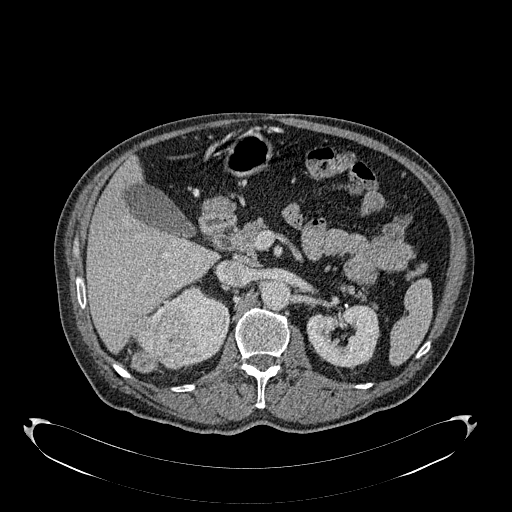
Axial slice of a contrast-enhanced CT (venous phase), soft-tissue window (W 400, L 40).
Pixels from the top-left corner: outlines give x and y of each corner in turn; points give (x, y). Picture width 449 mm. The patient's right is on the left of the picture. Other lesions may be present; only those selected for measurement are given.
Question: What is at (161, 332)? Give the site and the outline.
Answer: Mass in the right kidney (no. 1), 74 × 62 mm, averaging 90 HU; <outline>181 301 185 308 187 336 194 354 193 362 177 367 158 362 151 370 135 371 132 366 132 357 144 348 133 334 134 322 154 314 170 302</outline>.
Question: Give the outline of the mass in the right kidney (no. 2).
Answer: <outline>202 297 208 297 220 303 225 317 224 332 215 350 205 354 198 352 194 347 189 332 187 313 191 302</outline>, 51 × 33 mm, about 120 HU.
The mass in the right kidney (no. 2) proved to be clear cell renal cell carcinoma.